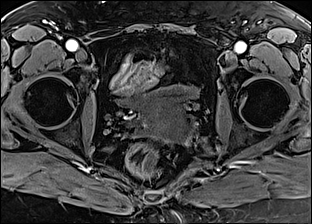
Picture 1: Post-contrast fat-suppressed T1-weighted MRI, axial slice.
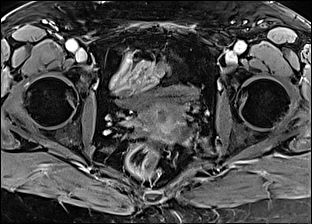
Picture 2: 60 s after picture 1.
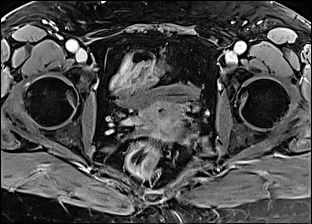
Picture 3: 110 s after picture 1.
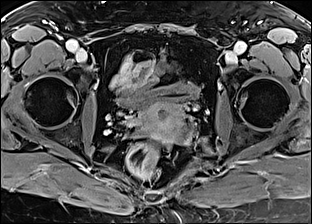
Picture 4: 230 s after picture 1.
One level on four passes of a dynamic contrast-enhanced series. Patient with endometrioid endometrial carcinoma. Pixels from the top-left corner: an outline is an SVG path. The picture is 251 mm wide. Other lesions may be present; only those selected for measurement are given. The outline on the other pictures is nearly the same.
FINDINGS: The uterus is seen (33 mm in long axis); outline M158 102L173 103L179 106L182 112V126L176 136L170 141L152 138L146 131L143 124L145 110Z.
Compared with picture 1, the uterus has a signal of 1.7× on picture 2, 1.8× on picture 3 and 1.9× on picture 4.